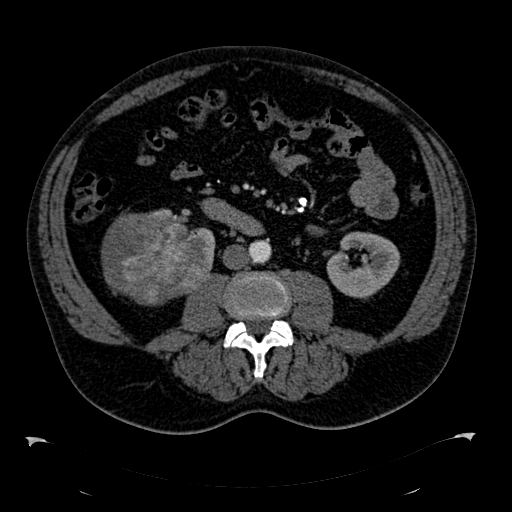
Picture 1: Contrast-enhanced CT, axial slice, soft-tissue window (W 450, L 110), mean of 3 thin slices. 441 mm wide.
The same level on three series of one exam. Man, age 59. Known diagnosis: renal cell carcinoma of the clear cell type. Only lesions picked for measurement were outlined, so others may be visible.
A tumor in the right kidney is seen (9.7 cm in long axis, averaging 60 HU).
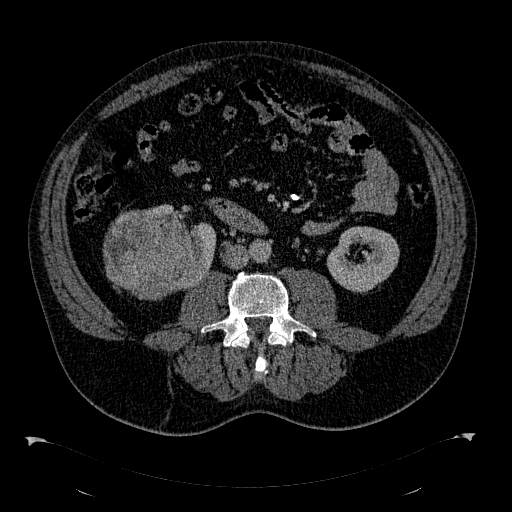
Picture 2: Contrast-enhanced CT, axial slice, soft-tissue window (W 450, L 110). 441 mm wide.
A tumor in the right kidney is seen (9.2 cm in long axis, averaging 75 HU).
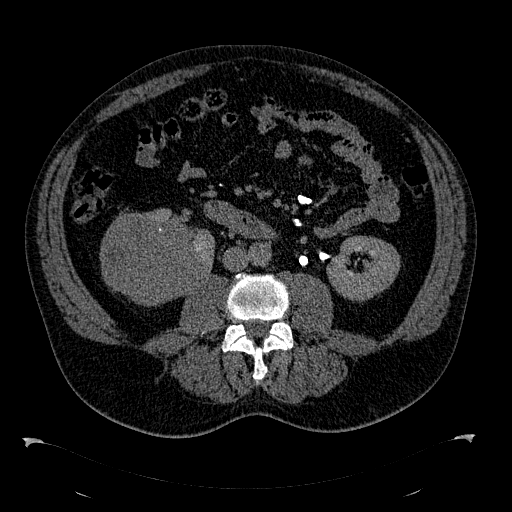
Picture 3: Axial slice of a contrast-enhanced CT (delayed phase), soft-tissue window (W 450, L 110). 438 mm wide.
A tumor in the right kidney is seen (9.7 cm in long axis, averaging 50 HU).
The tumor in the right kidney measures 60 HU on picture 1, 75 HU on picture 2 and 50 HU on picture 3 (delayed phase).